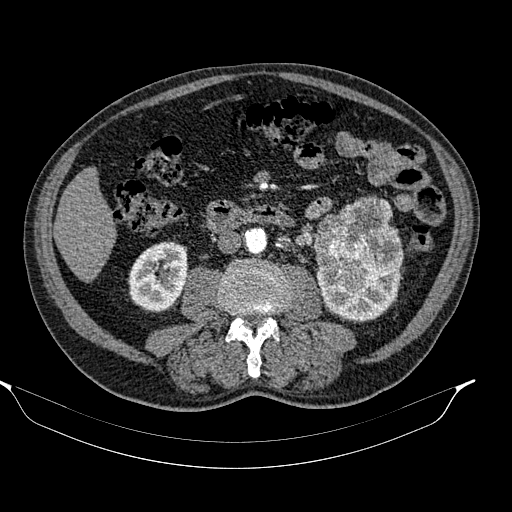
Picture 1: Contrast-enhanced CT (arterial phase), axial slice, soft-tissue window (W 400, L 40).
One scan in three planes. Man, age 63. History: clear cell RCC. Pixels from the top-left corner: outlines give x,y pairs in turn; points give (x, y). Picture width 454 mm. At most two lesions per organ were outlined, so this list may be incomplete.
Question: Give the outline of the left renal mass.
Answer: Outline (365,195,377,195,383,197,390,207,389,225,396,232,400,242,401,263,395,271,362,289,355,290,336,286,324,278,318,265,317,227,322,218,330,213,340,210), 90 × 81 mm, averaging 80 HU.
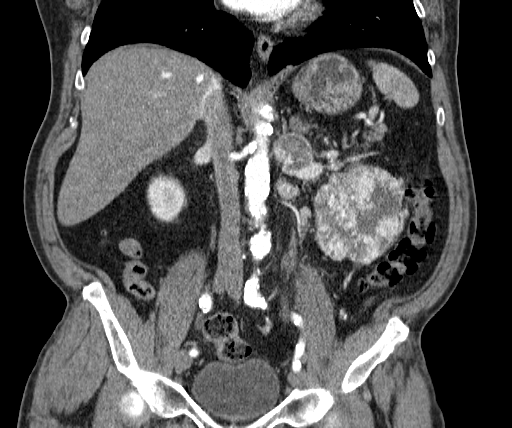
Picture 2: Contrast-enhanced CT (arterial phase), coronal reformat, soft-tissue window (W 400, L 40).
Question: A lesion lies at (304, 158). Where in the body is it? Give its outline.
Answer: Retroperitoneal lymph node, 40 × 31 mm, averaging 60 HU; outline (283,134,298,134,310,142,310,148,314,154,310,165,304,168,290,168,277,159,274,153,274,139).
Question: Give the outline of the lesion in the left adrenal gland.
Answer: Outline (292,115,297,115,305,122,307,128,307,131,305,133,295,133,292,132,289,123,289,119), 20 mm in long axis, mean 30 HU.
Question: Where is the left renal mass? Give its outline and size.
Answer: Outline (352,167,380,167,392,176,401,191,400,202,403,204,399,232,386,253,370,265,355,265,350,263,349,258,333,261,322,253,315,239,315,203,319,189,329,176), 94 × 81 mm, about 85 HU.
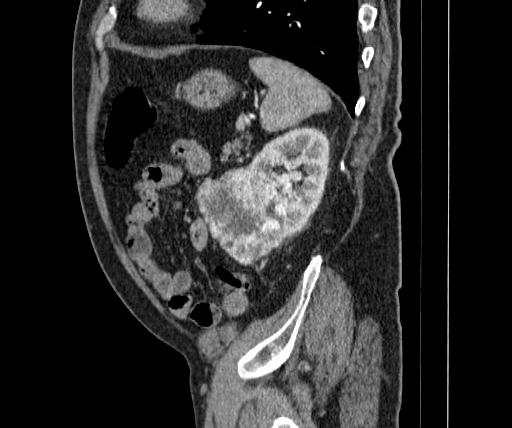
Picture 3: Sagittal reformat of an arterial-phase CT, soft-tissue window (W 400, L 40).
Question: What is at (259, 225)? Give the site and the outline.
Answer: Left renal mass, 90 × 79 mm, about 85 HU; outline (235,167,258,167,275,176,275,185,287,200,272,205,272,210,279,212,282,242,252,265,239,265,216,241,195,201,200,183,206,179,222,177,223,173).
Whole left renal mass: 90 × 81 × 87 mm (long axis, short axis, height); volume about 270 mL.